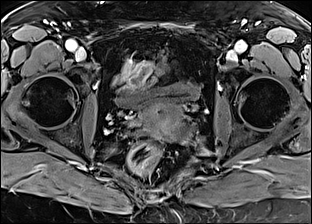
Picture 1: Axial slice of a post-contrast fat-suppressed T1-weighted MRI.
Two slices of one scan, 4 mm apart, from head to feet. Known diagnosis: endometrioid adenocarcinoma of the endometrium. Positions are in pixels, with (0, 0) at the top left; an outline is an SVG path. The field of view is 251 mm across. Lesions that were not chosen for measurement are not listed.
Uterus: 3.3 × 3.1 cm; outline M162 102L173 103L177 105L179 109V118L176 126L175 137L172 141H165L148 134L143 127V119L147 112L151 107Z.
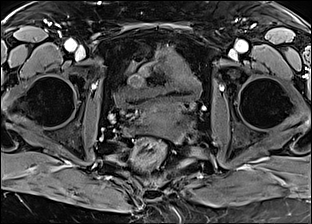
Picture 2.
The picture shows the outer part of the uterus, 2.9 × 2.4 cm; outline M161 101H172L178 104L180 109L177 119L168 133L160 134L157 133L148 120L147 110L152 105Z.